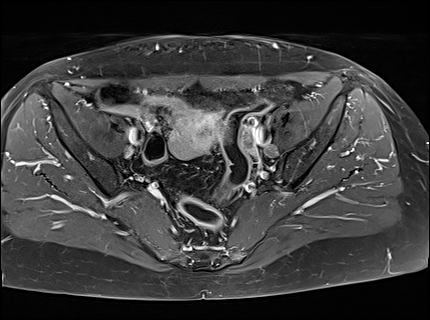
Picture 1: Axial slice of a post-contrast fat-suppressed T1-weighted MRI.
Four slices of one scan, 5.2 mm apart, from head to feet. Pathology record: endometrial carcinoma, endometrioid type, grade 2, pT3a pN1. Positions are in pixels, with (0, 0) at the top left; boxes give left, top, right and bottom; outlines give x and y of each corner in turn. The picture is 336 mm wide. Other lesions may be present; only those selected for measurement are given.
- Right pelvic lymph node: 11 × 8 mm; <box>123 145 132 157</box>
- Outer part of the uterus: 29 mm in long axis; <outline>202 113 210 113 215 115 217 118 218 129 211 146 206 148 199 148 192 144 190 139 189 126 193 117</outline>
- Left pelvic lymph node: 11 mm in short axis; <outline>274 144 278 149 279 155 268 156 264 154 264 149 266 146</outline>
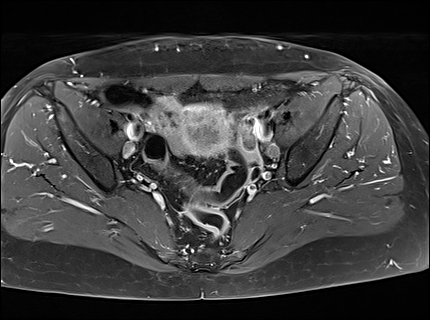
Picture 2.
- Right pelvic lymph node: 15 × 10 mm; <outline>126 141 131 141 134 142 135 145 134 151 128 157 125 158 123 156 122 153 123 145</outline>
- Uterus: 44 mm in long axis; <outline>194 103 214 104 223 110 229 137 227 145 220 151 209 154 193 152 186 148 181 137 180 120 186 106</outline>
- Left pelvic lymph node: 11 mm in short axis; <outline>270 143 277 144 279 148 279 157 276 159 269 158 266 154 266 148</outline>
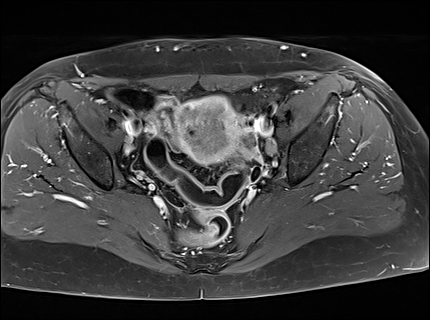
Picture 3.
- Right pelvic lymph node: 10 × 8 mm; <box>123 144 133 153</box>
- Tumor-bearing uterus: 56 × 52 mm; <outline>222 96 228 100 233 112 237 135 235 147 222 160 207 164 198 163 181 147 174 120 179 106 187 101</outline>
- Left pelvic lymph node: 15 × 10 mm; <outline>268 138 274 140 277 148 276 152 271 156 267 155 265 151 264 144 265 140</outline>
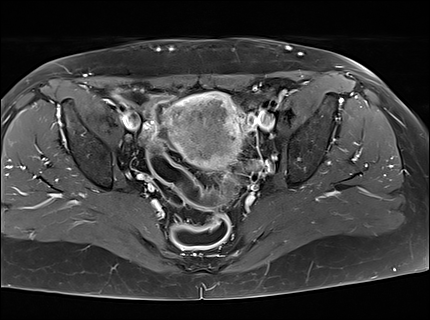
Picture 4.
- Tumor-bearing uterus: 67 × 60 mm; <outline>220 91 228 94 234 104 240 147 232 162 217 169 208 169 188 161 175 148 166 129 164 115 165 110 180 99</outline>